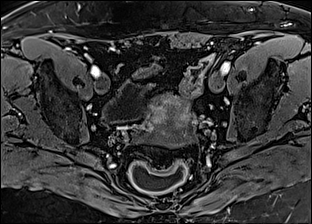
Picture 1: Post-contrast fat-suppressed T1-weighted MRI, axial slice.
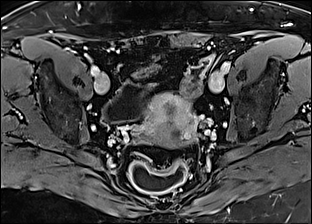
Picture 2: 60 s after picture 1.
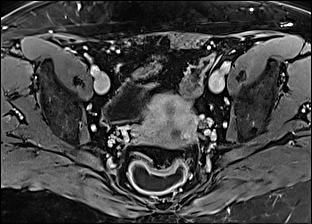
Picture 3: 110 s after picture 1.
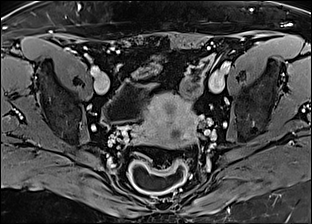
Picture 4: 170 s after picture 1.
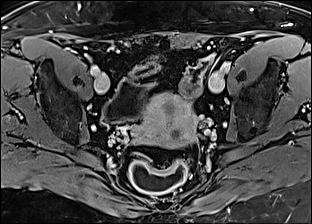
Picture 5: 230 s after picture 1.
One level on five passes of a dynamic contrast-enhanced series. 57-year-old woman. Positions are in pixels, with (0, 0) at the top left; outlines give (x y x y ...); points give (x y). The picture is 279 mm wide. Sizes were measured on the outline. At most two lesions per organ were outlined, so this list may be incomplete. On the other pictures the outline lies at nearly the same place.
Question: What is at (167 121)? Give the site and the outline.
Answer: Uterus (wall and tumor together), 60 × 51 mm; outline (170 93 180 96 193 109 196 129 191 139 182 146 141 144 135 142 133 137 134 129 143 119 150 101 159 94).
Compared with picture 1, the uterus (wall and tumor together) has a signal of 1.6× on picture 2, 1.6× on picture 3, 1.6× on picture 4 and 1.6× on picture 5.
The tumor in the uterus proved to be endometrioid endometrial carcinoma.